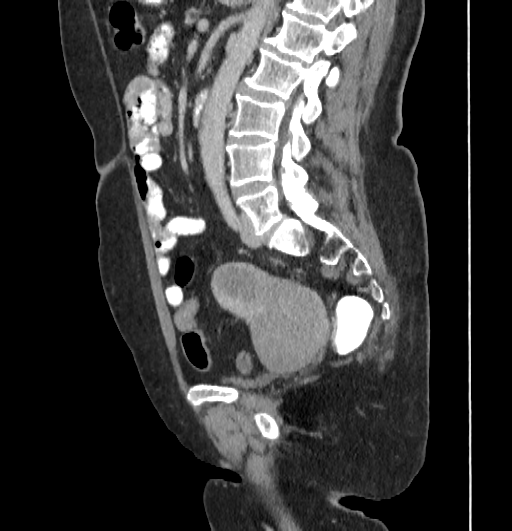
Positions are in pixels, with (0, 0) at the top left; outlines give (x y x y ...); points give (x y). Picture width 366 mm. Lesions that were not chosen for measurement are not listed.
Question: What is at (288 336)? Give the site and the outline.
Answer: Tumor-bearing uterus, 96 × 64 mm; outline (228 262 247 262 273 276 299 283 311 290 320 298 330 325 325 345 310 362 297 370 277 373 268 370 257 354 248 326 242 319 224 308 216 299 211 286 215 269).
Tissue diagnosis of the tumor in the uterus: endometrioid endometrial carcinoma.
Sagittal reformat of a venous-phase CT, soft-tissue window.